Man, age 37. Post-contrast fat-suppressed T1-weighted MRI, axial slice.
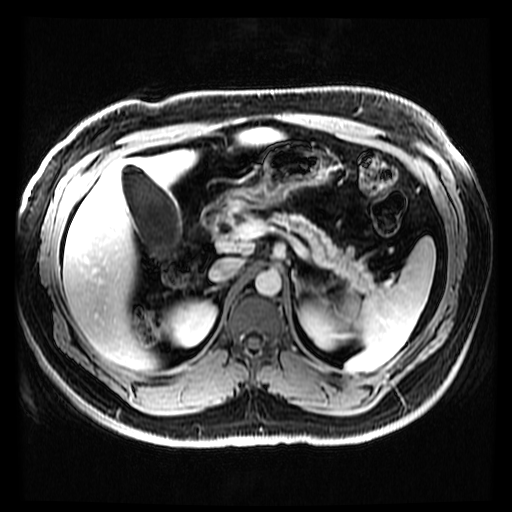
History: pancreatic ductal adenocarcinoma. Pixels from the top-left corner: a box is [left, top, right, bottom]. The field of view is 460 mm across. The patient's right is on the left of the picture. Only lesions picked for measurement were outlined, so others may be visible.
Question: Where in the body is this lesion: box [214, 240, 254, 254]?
Answer: Retroperitoneal lymph node, 37 × 12 mm.